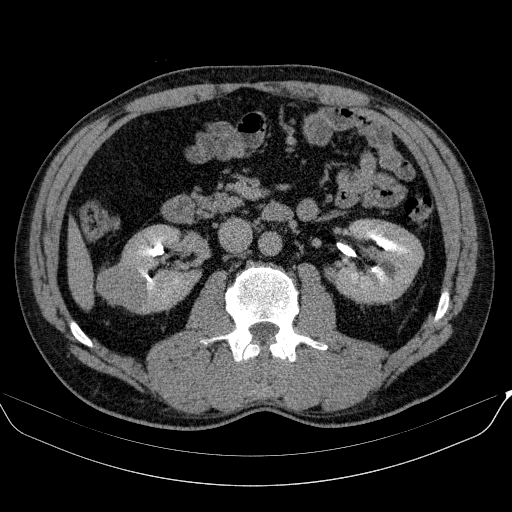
Picture 1: Axial slice of a contrast-enhanced CT, soft-tissue window.
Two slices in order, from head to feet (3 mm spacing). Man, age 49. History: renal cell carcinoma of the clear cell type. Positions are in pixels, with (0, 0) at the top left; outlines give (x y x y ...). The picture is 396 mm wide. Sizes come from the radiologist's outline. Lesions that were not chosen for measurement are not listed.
FINDINGS: The picture shows a right renal mass, 34 mm in long axis; outline (116 263 120 264 129 269 136 280 135 287 129 295 114 305 107 305 95 289 96 275 98 270 105 266).
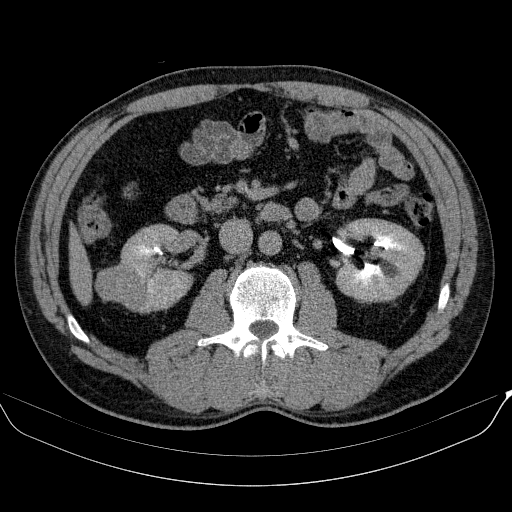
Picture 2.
FINDINGS: The picture shows a right renal mass, 31 mm in long axis; outline (116 265 125 270 131 277 131 288 127 294 120 299 107 303 102 301 96 291 95 280 100 269 107 266).